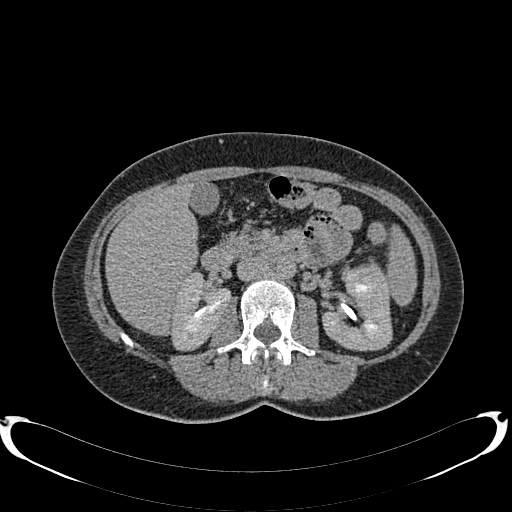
Picture 1: Delayed-phase CT, axial slice, soft-tissue window (W 400, L 40).
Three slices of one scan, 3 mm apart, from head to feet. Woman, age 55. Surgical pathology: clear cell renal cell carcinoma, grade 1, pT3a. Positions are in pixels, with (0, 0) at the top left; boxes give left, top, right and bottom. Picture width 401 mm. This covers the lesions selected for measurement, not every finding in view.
- Edge of the left renal mass: 14 mm in long axis; <box>364 262 380 278</box>
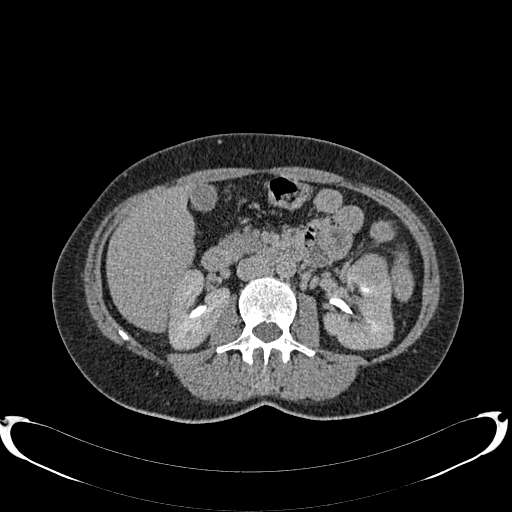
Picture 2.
- Edge of the left renal mass: 25 × 24 mm; <box>357 255 387 285</box>
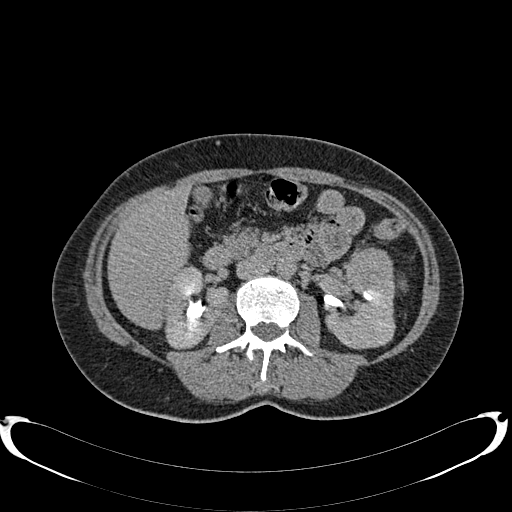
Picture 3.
- Left renal mass: 37 × 34 mm; <box>350 247 394 292</box>